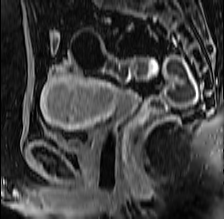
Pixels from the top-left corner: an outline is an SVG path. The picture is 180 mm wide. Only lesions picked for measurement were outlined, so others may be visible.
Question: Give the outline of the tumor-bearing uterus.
Answer: Outline M48 75L98 77L124 90L125 96L133 103L115 105L107 118L88 128H59L44 121L40 98Z, 75 mm in long axis.
Tissue diagnosis of the tumor in the uterus: endometrial carcinoma, endometrioid type.
Post-contrast fat-suppressed T1-weighted MRI, sagittal reformat.